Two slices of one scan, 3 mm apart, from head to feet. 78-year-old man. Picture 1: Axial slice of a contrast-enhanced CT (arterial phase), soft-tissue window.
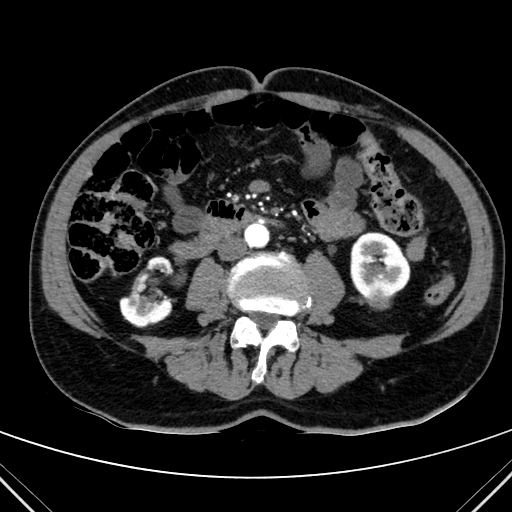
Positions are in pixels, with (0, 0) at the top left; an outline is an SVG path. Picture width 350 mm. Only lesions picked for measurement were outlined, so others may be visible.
Measured lesion:
- Edge of the tumor in the left kidney: 1.7 cm in long axis; outline M377 288L385 290L390 297L389 306L381 309L371 307L367 301L369 292Z
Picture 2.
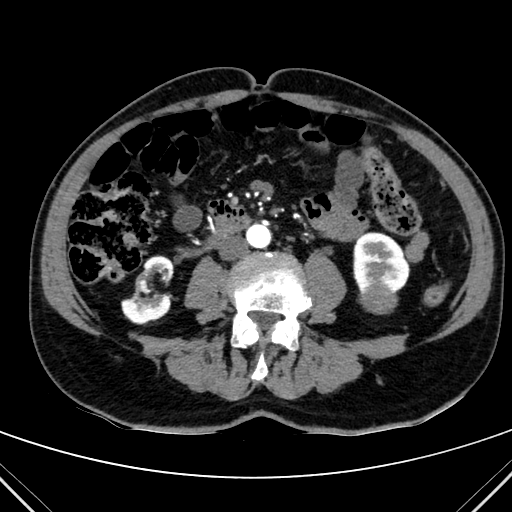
- Tumor in the left kidney: 2.6 × 2.2 cm; outline M372 282H383L394 290L396 295V303L394 309L385 313H375L368 311L362 305L360 299L361 292L366 285Z
Tissue diagnosis of the tumor in the left kidney: renal cell carcinoma of the clear cell type.